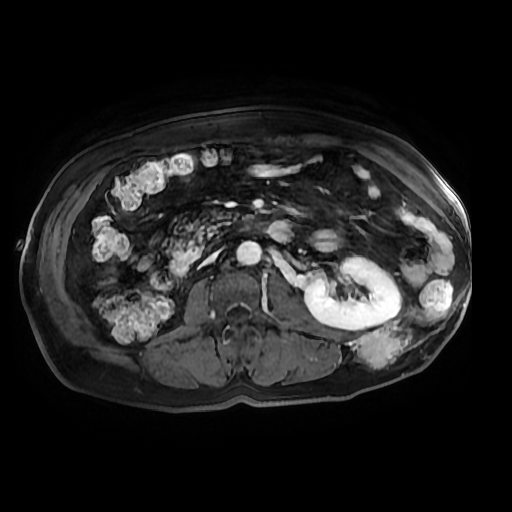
Axial slice of a post-contrast fat-suppressed T1-weighted MRI.
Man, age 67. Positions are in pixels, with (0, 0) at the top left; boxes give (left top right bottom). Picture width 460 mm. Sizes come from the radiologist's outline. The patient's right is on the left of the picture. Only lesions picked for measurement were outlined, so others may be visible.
- Mass in the posterior abdominal wall: 3.9 × 3.6 cm; box (358 329 400 368)